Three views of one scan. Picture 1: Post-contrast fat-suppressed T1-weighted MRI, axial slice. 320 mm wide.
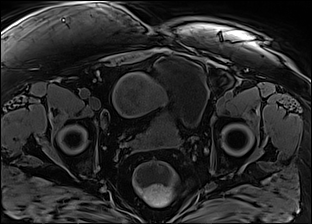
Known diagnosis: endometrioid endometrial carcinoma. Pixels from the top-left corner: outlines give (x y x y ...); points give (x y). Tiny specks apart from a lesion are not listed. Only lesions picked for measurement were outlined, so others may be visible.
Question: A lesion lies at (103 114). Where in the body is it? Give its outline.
Answer: Pelvic lymph node, 2.2 × 1.1 cm; outline (105 108 107 109 110 118 108 126 104 129 101 127 100 124 100 114 101 110).
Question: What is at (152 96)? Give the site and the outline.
Answer: Uterus (part 1 of 2), 5.9 × 4.8 cm; outline (139 72 155 79 164 88 168 102 166 106 141 115 125 117 115 108 112 93 122 75).
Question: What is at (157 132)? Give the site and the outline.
Answer: Uterus (part 2 of 2), 5.7 cm in long axis; outline (160 111 168 111 173 119 182 141 180 147 162 147 131 153 133 148 130 142 136 134 145 131 150 126 150 120).
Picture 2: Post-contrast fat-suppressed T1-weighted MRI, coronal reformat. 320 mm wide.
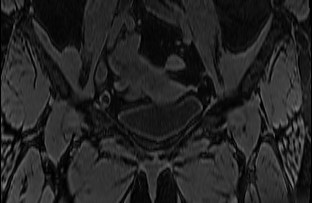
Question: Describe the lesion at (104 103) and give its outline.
Answer: Pelvic lymph node, 1.8 × 1.2 cm; outline (103 90 107 90 110 96 110 102 107 106 102 106 99 100 99 96).
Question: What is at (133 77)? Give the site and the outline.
Answer: Edge of the uterus, 9.8 × 4.5 cm; outline (116 47 127 47 149 63 159 66 172 79 197 90 185 91 177 100 166 104 155 104 148 93 140 93 136 97 125 96 129 95 130 86 113 72 108 63 108 57).
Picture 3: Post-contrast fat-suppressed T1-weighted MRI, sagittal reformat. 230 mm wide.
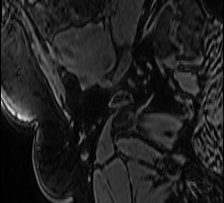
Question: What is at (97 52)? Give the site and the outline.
Answer: Uterus, 6.8 cm in long axis; outline (69 27 102 27 110 39 116 57 113 67 97 81 83 81 83 78 71 73 65 63 57 60 52 53 56 50 53 44 59 31).
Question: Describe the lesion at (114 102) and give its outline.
Answer: Pelvic lymph node, 2.3 × 1.7 cm; outline (119 90 122 90 129 100 128 104 122 106 108 105 112 95).
In three dimensions the pelvic lymph node is 2.2 × 1.1 × 1.8 cm (long axis, short axis, height), with a volume near 2.2 mL.